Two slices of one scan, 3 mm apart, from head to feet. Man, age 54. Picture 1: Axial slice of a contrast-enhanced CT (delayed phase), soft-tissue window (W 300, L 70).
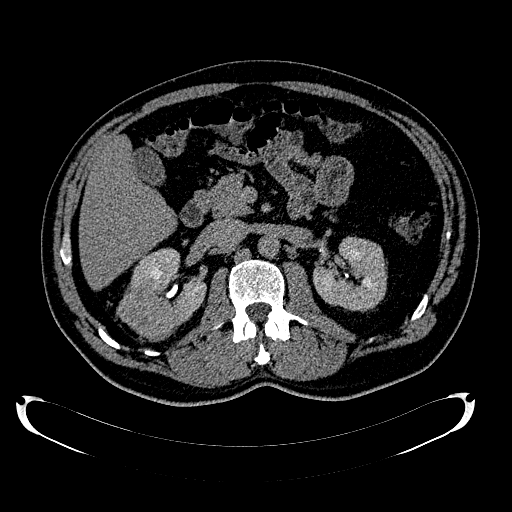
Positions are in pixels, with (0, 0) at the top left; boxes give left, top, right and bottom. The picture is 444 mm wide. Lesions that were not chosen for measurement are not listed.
- Mass in the right kidney: 55 mm in long axis, about 65 HU; <box>118 287 178 340</box>
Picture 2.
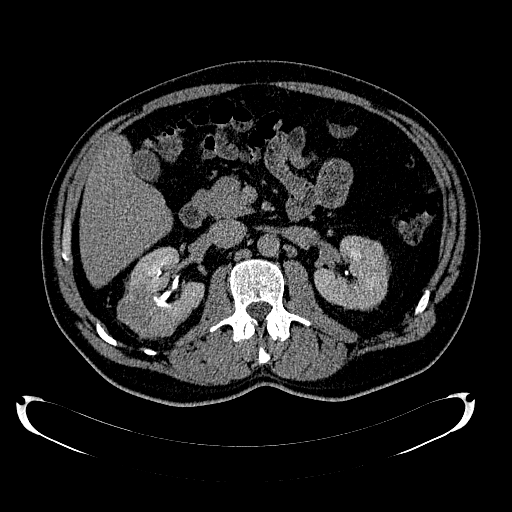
- Mass in the right kidney: 54 mm in long axis, averaging 65 HU; <box>117 289 175 338</box>
Tissue diagnosis of the mass in the right kidney: renal cell carcinoma of the clear cell type.